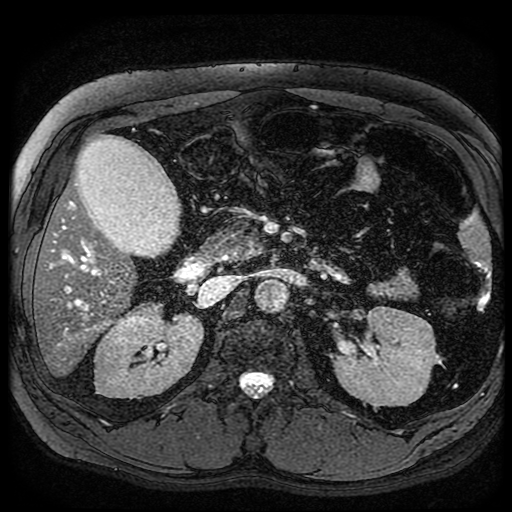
Picture 1: Fat-suppressed balanced steady-state MRI, axial slice.
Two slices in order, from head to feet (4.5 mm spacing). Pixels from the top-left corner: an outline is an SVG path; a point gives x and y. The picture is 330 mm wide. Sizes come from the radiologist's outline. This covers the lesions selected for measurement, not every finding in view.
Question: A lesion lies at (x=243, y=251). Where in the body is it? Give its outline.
Answer: Mass in the head of the pancreas, 23 × 11 mm; outline M257 241L265 247L261 254L252 255L245 260L236 261L232 257V251L234 247L243 242Z.
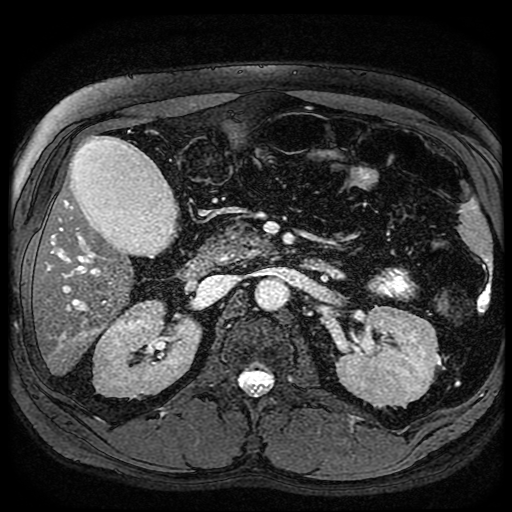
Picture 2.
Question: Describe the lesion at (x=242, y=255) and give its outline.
Answer: Edge of the mass in the head of the pancreas, 14 × 7 mm; outline M255 247L259 250L258 255L246 258H242L239 254V251L244 248Z.
The mass in the head of the pancreas proved to be ductal adenocarcinoma of the pancreas.